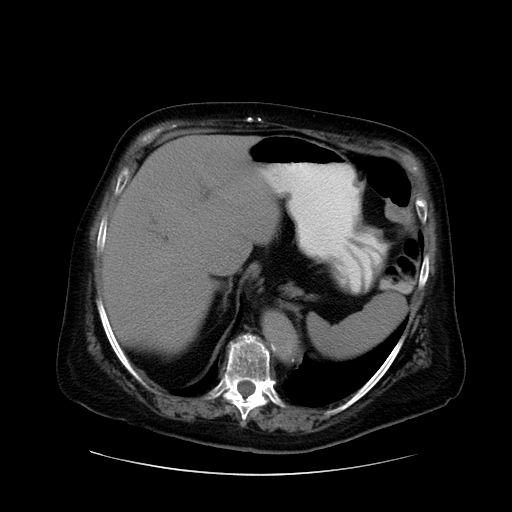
Picture 1: Contrast-enhanced CT (delayed phase), axial slice, soft-tissue window (W 400, L 90).
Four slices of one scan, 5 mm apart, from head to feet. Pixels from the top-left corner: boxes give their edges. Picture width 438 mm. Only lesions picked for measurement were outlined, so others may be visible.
FINDINGS: Edge of the right adrenal lesion: 10 × 8 mm; box (left=219, top=282, right=230, bottom=291).
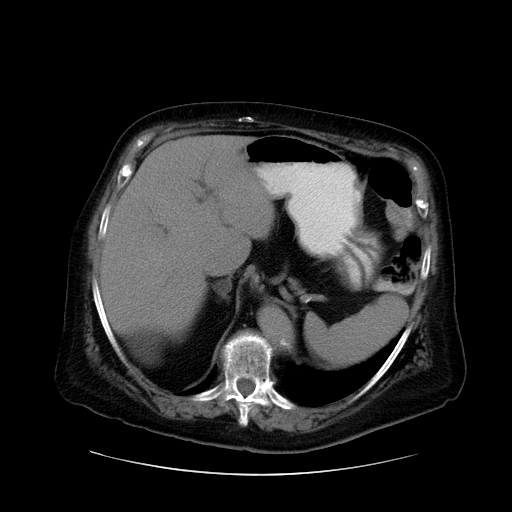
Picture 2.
FINDINGS: A right adrenal lesion is seen (19 mm in long axis); box (left=211, top=278, right=232, bottom=297).
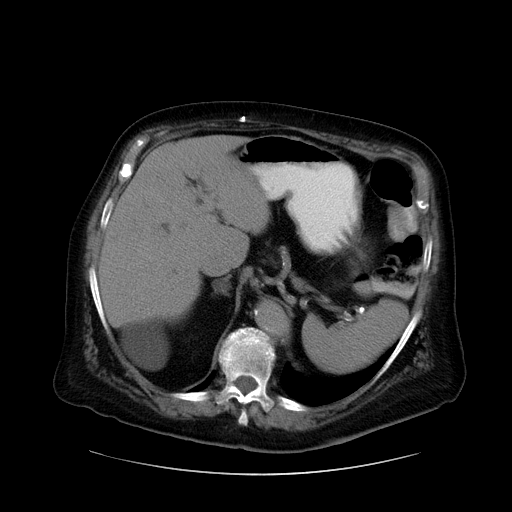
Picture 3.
FINDINGS: Right adrenal lesion: 18 mm in long axis; box (left=212, top=278, right=231, bottom=294).
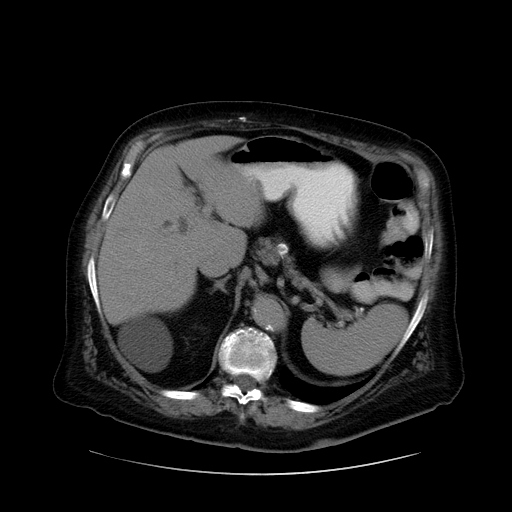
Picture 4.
FINDINGS: The picture shows the outer part of the right adrenal lesion, 9 mm in long axis; box (left=215, top=279, right=224, bottom=288).